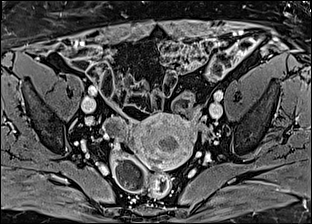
Picture 1: Post-contrast fat-suppressed T1-weighted MRI, axial slice. 279 mm wide.
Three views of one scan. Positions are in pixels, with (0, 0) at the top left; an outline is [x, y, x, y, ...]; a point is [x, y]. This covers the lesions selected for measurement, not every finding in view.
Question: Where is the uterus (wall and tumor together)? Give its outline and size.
Answer: Outline [158, 113, 179, 115, 196, 128, 196, 138, 189, 159, 178, 167, 165, 171, 148, 169, 128, 141, 131, 131, 140, 121], 62 × 52 mm.
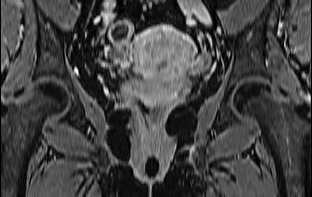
Picture 2: Post-contrast fat-suppressed T1-weighted MRI, coronal reformat. 279 mm wide.
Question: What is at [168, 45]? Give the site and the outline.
Answer: Uterus (wall and tumor together), 74 × 57 mm; outline [160, 22, 169, 22, 188, 34, 196, 48, 189, 70, 171, 88, 173, 99, 168, 104, 158, 104, 143, 88, 143, 76, 133, 70, 130, 52, 137, 35].
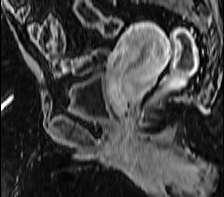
Picture 3: Sagittal reformat of a post-contrast fat-suppressed T1-weighted MRI. 200 mm wide.
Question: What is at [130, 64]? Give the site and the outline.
Answer: Uterus (wall and tumor together), 82 mm in long axis; outline [141, 20, 156, 22, 169, 41, 171, 52, 159, 75, 139, 87, 134, 104, 115, 104, 107, 95, 106, 66, 119, 38, 132, 22].
Over the whole scan the uterus (wall and tumor together) measures 62 × 52 × 76 mm (long axis, short axis, height), about 110 mL.
The tumor in the uterus proved to be endometrial carcinoma, endometrioid type.